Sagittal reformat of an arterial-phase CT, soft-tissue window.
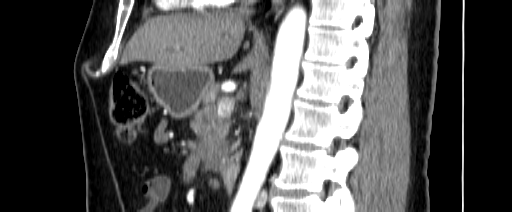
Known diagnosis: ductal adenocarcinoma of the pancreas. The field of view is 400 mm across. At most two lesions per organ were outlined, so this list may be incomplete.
Measured lesion:
- Pancreatic head mass: 35 × 25 mm